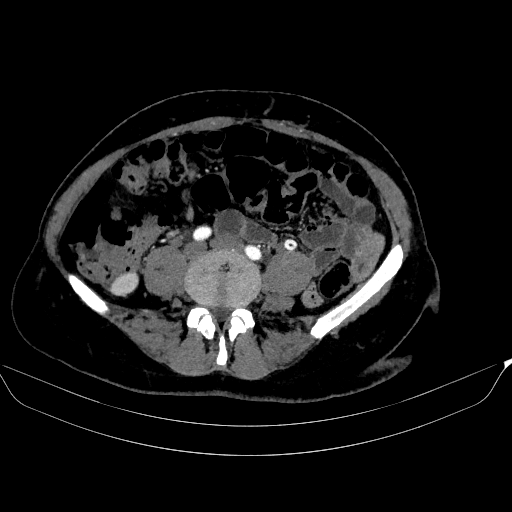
Arterial-phase CT, axial slice, soft-tissue window (W 300, L 70).
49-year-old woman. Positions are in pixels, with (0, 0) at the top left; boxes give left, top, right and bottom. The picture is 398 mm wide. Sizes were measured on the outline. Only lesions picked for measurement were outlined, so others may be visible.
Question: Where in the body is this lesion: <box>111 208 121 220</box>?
Answer: Edge of the mass in the right kidney, 10 × 8 mm.